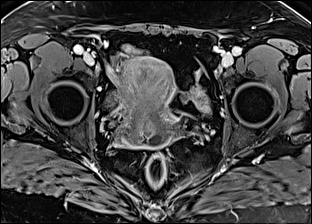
Picture 1: Axial slice of a post-contrast fat-suppressed T1-weighted MRI. 279 mm wide.
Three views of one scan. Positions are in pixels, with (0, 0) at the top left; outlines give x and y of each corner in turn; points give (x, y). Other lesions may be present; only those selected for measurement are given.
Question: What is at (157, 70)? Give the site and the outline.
Answer: Uterus (wall and tumor together), 8.1 × 4.8 cm; <outline>140 56 164 61 173 75 173 89 167 102 171 134 165 142 155 145 131 144 122 134 130 108 121 88 120 73 127 60</outline>.
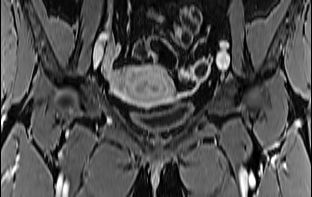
Picture 2: Coronal reformat of a post-contrast fat-suppressed T1-weighted MRI. 279 mm wide.
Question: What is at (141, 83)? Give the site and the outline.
Answer: Uterus (wall and tumor together), 6.0 × 4.0 cm; <outline>138 65 153 65 160 72 167 72 175 88 173 93 180 97 175 99 175 102 143 109 124 102 113 92 118 89 119 81 126 72</outline>.
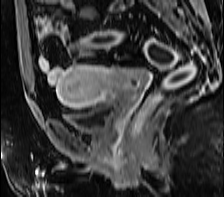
Picture 3: Post-contrast fat-suppressed T1-weighted MRI, sagittal reformat. 200 mm wide.
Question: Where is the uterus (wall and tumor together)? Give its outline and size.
Answer: <outline>70 65 141 67 150 72 147 74 149 80 141 92 143 95 131 106 120 106 119 101 98 102 84 109 72 109 61 104 56 89 63 72</outline>, 8.6 × 4.0 cm.
In three dimensions the uterus (wall and tumor together) is 8.2 × 4.8 × 4.0 cm (long axis, short axis, height), with a volume near 85 mL.
The tumor in the uterus proved to be endometrioid endometrial carcinoma.